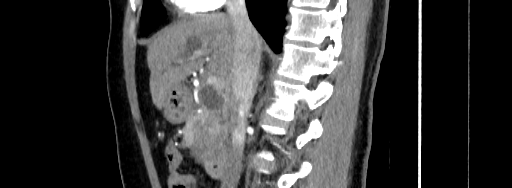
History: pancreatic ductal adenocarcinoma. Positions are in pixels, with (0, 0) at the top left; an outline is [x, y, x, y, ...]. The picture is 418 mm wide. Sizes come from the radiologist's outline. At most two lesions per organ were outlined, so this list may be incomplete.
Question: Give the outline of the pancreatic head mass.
Answer: Outline [202, 109, 220, 110, 220, 112, 215, 114, 220, 119, 219, 123, 224, 127, 220, 135, 208, 141, 209, 150, 201, 155, 202, 160, 195, 161, 194, 159, 196, 158, 192, 155, 191, 150, 182, 141, 186, 122, 189, 116, 201, 112], 4.7 × 3.0 cm, mean 75 HU.
Sagittal reformat of a contrast-enhanced CT (arterial phase), soft-tissue window (W 350, L 50).